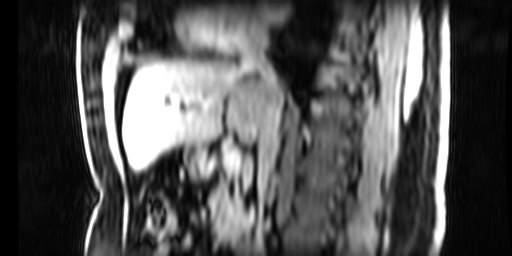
Sagittal reformat of a post-contrast fat-suppressed T1-weighted MRI.
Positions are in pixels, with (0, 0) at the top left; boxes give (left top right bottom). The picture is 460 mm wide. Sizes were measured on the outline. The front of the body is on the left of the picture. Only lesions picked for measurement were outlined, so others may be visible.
A retroperitoneal lymph node is seen (43 × 11 mm); box (241 147 253 194).